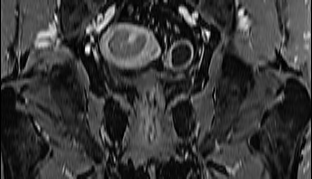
Post-contrast fat-suppressed T1-weighted MRI, coronal reformat.
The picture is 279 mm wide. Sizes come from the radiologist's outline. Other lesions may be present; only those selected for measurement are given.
Tumor-bearing uterus: 52 × 42 mm.
The tumor in the uterus proved to be endometrioid endometrial carcinoma.